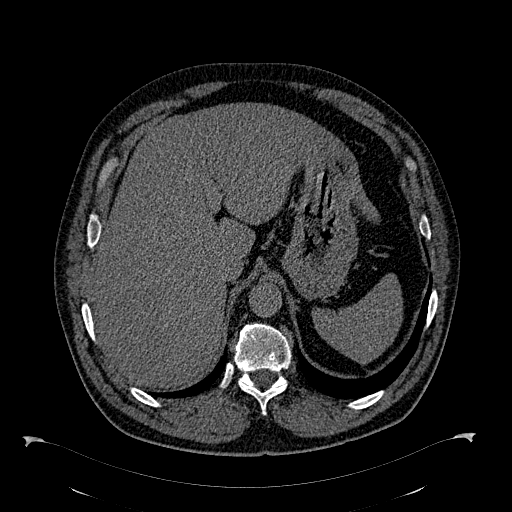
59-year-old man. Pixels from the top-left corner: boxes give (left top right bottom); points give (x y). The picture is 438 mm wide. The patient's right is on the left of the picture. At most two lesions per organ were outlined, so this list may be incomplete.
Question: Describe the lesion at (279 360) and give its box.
Answer: Lesion in the spine, 0.8 cm in long axis; box (277 354 284 362).
Delayed-phase CT, axial slice, soft-tissue window.